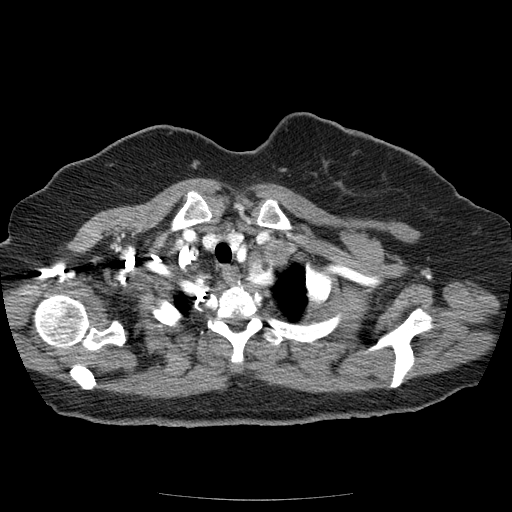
Picture 1: Axial slice of a CT, soft-tissue window (W 400, L 40).
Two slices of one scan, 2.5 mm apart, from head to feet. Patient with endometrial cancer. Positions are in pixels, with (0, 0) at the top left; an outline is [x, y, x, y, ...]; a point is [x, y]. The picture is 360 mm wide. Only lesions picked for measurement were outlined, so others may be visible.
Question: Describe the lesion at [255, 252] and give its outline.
Answer: Outer part of the left cervical lymph node (no. 1), 0.7 cm in short axis; outline [255, 250, 258, 250, 260, 257, 249, 264, 249, 254].
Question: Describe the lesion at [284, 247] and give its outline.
Answer: Left cervical lymph node (no. 2), 2.2 × 1.6 cm, about 60 HU; outline [275, 241, 285, 241, 292, 243, 295, 246, 295, 249, 285, 262, 277, 269, 272, 268, 266, 255, 267, 247].
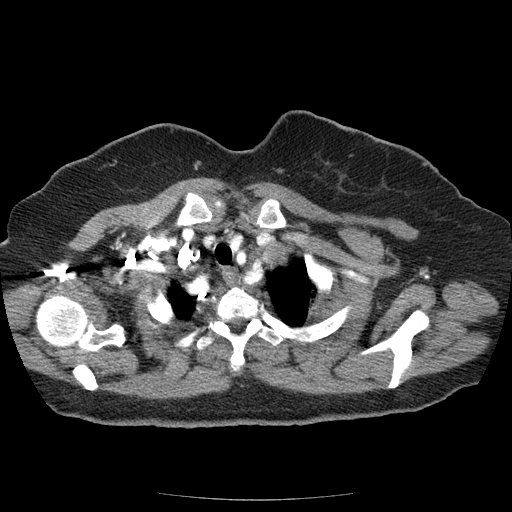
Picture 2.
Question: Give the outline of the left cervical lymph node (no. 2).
Answer: Outline [283, 243, 293, 245, 293, 251, 282, 264, 271, 267, 266, 264, 264, 253, 270, 244], 2.3 × 1.6 cm, mean 50 HU.